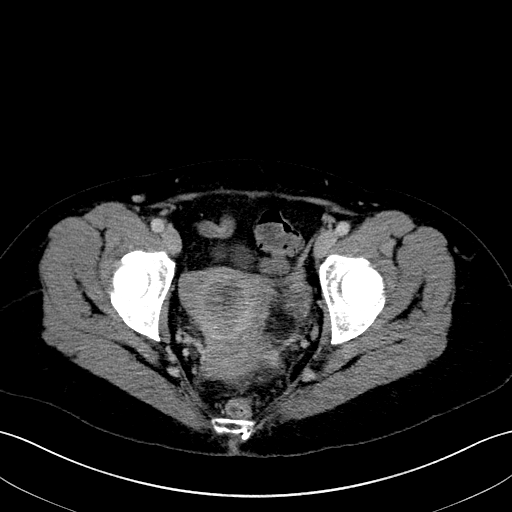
Picture 1: Axial slice of a contrast-enhanced CT, soft-tissue window.
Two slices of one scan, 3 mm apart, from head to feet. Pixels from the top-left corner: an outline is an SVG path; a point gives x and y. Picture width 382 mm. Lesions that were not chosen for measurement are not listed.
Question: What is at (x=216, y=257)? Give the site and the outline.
Answer: Tumor-bearing uterus (part 1 of 2), 14 × 14 mm; outline M215 244H223L227 247V256L224 259L215 260L211 258L210 249Z.
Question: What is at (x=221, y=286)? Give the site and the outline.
Answer: Tumor-bearing uterus (part 2 of 2), 89 × 70 mm; outline M228 267L268 278L273 286L270 302L261 323L235 352L227 375L216 381L204 378L200 365L206 352V336L179 299L177 283L179 277L192 270Z.
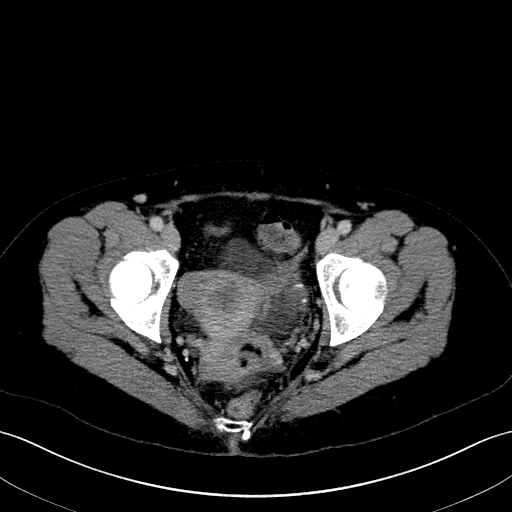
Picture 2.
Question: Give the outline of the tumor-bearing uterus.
Answer: Outline M230 270L254 279L260 286L261 301L231 350V377L227 381L202 380L199 376L201 353L207 340L200 321L181 305L177 294L179 281L187 272Z, 87 mm in long axis.
Tissue diagnosis of the tumor in the uterus: endometrioid adenocarcinoma of the endometrium.